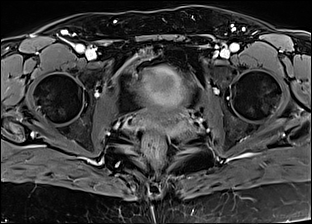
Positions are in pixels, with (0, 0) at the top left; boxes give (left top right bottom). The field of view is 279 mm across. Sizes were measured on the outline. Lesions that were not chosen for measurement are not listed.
[{"finding": "edge of the uterus", "details": "42 × 34 mm", "box": "(142 65 183 106)"}]
Axial slice of a post-contrast fat-suppressed T1-weighted MRI.